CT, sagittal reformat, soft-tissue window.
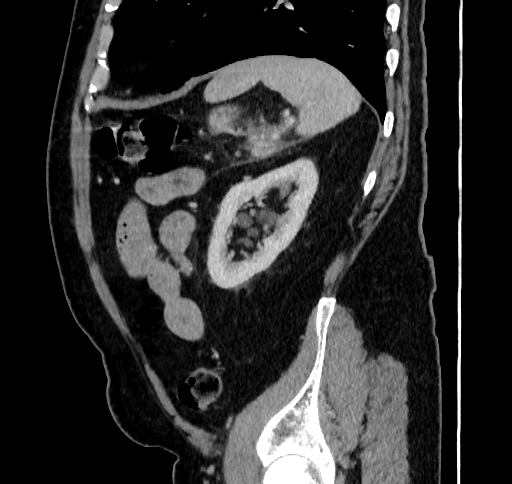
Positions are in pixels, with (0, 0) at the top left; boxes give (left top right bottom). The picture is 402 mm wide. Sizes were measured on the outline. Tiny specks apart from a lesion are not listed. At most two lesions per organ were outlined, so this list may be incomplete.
[{"finding": "outlined region in the pancreas", "details": "2.8 cm in long axis", "box": "(249 132 283 144)"}]